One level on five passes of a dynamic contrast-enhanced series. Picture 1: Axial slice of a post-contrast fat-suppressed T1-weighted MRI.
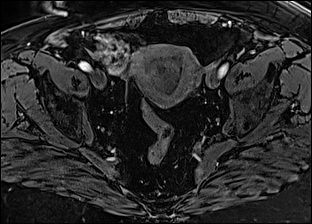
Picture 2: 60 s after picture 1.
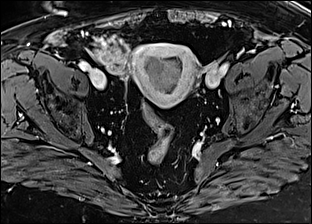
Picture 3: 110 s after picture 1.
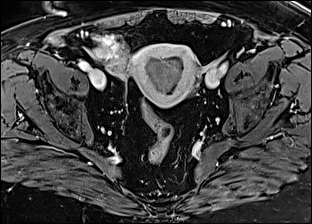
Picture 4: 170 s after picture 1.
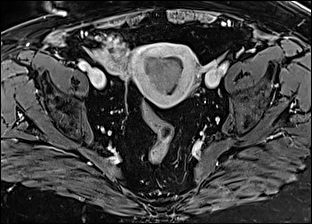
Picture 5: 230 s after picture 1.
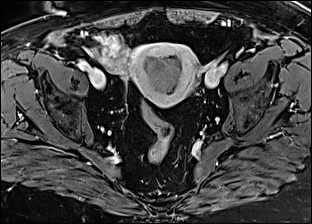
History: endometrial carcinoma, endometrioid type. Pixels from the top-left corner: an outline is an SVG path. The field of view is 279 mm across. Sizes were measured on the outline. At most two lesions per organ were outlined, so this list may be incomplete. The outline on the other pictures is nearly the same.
FINDINGS: The uterus with the tumor inside it is seen (6.1 × 5.8 cm); outline M164 43L181 44L192 51L195 59V76L188 92L179 101L170 106H161L141 92L130 71L131 56L137 48Z.
Compared with picture 1, the uterus with the tumor inside it has a signal of 2.1× on picture 2, 2.1× on picture 3, 2.1× on picture 4 and 2.1× on picture 5.